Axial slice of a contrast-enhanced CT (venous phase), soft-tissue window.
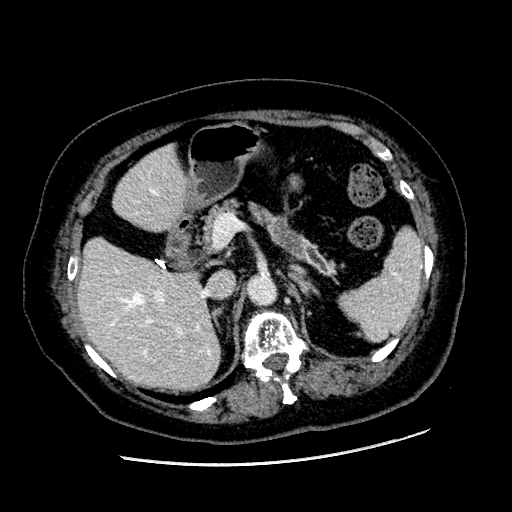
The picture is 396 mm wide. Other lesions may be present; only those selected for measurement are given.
The picture shows a mass in the pancreas, 41 × 17 mm.